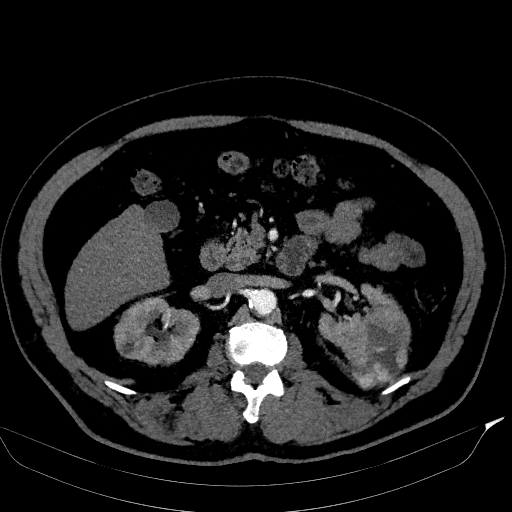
Axial slice of an arterial-phase CT, soft-tissue window (W 300, L 70).
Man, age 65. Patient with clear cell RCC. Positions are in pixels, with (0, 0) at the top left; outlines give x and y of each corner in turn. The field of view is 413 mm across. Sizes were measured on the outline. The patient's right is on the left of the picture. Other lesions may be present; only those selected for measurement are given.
Measured lesion: A tumor in the left kidney is seen (8.1 × 5.3 cm, about 45 HU); <outline>378 290 394 298 406 314 410 326 410 342 404 368 388 381 365 389 354 379 342 344 349 320 356 313 362 317 370 307 370 294</outline>.